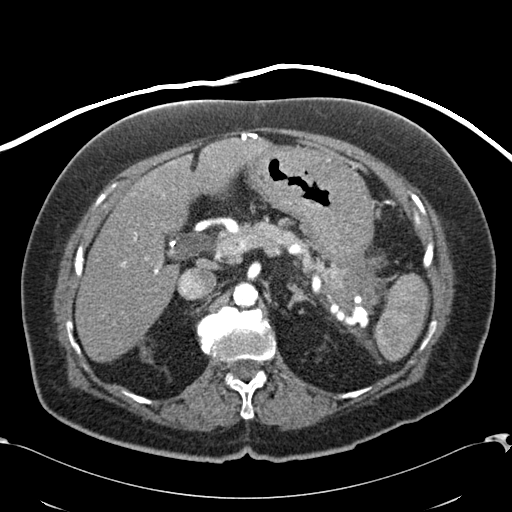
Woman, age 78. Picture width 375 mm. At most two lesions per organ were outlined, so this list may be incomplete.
FINDINGS: Mass in the tail of the pancreas: 39 × 38 mm.
IMPRESSION: Pathology of the mass in the tail of the pancreas: pancreatic ductal adenocarcinoma.
Contrast-enhanced CT, axial slice, soft-tissue window.